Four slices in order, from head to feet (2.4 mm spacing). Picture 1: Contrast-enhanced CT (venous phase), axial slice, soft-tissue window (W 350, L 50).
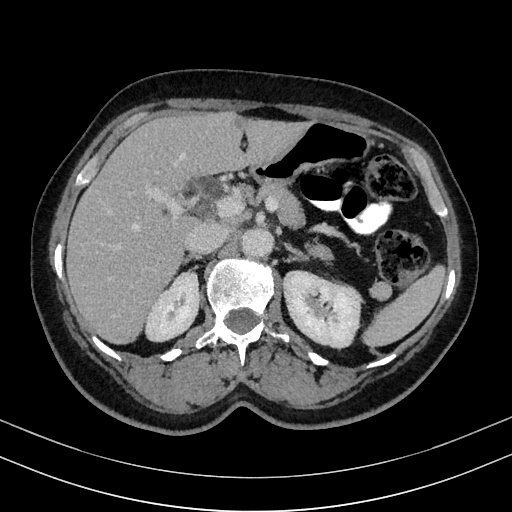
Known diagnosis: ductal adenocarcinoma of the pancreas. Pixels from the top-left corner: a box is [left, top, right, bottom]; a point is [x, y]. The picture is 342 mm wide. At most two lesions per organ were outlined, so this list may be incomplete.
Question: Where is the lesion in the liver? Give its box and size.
Answer: Box [233, 117, 241, 128], 8 × 6 mm.
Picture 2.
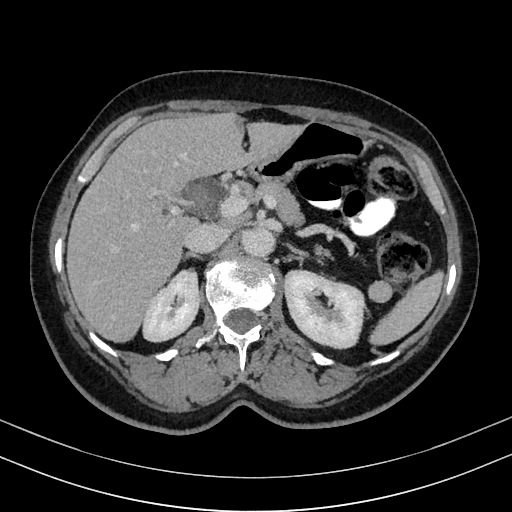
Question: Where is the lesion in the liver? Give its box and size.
Answer: Box [233, 114, 243, 131], 12 × 6 mm.
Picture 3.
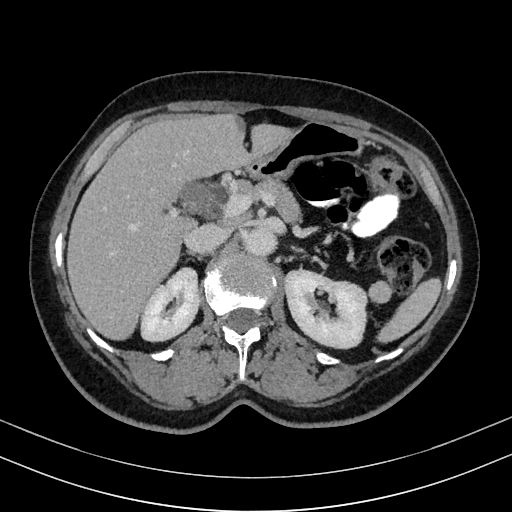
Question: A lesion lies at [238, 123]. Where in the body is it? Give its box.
Answer: Lesion in the liver, 13 × 7 mm; box [234, 115, 245, 131].
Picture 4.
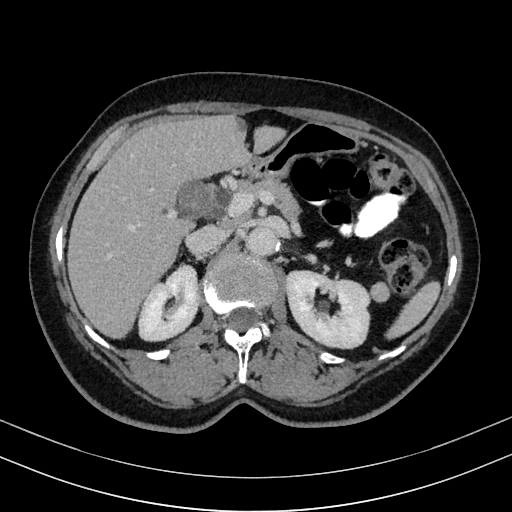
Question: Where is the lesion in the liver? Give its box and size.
Answer: Box [234, 116, 245, 131], 12 × 7 mm.